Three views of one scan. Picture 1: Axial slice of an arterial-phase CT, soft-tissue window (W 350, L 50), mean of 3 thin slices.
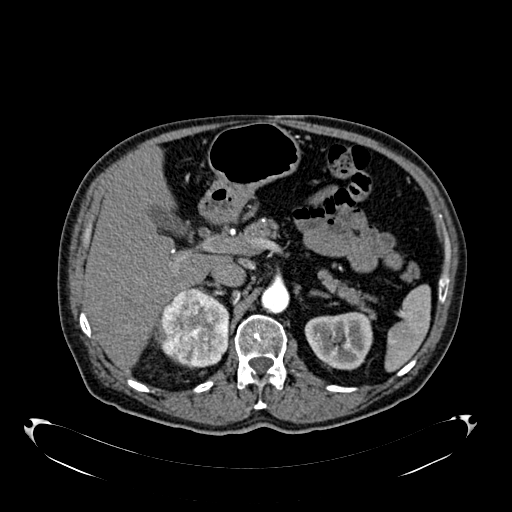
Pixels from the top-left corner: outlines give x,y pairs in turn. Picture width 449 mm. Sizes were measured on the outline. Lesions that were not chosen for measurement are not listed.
- Right renal mass: 71 × 63 mm; outline (187,289,198,289,212,296,224,305,228,314,227,348,220,361,210,366,185,366,170,359,162,348,164,336,161,323,164,308,172,297)
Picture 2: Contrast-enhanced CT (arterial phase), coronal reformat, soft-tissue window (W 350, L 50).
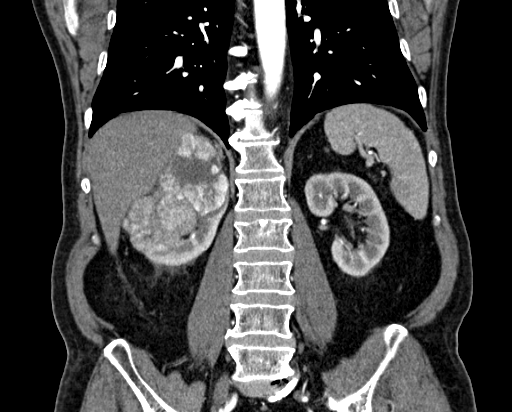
| Finding | Details | Position |
|---|---|---|
| Mass in the right kidney | 66 mm in long axis | outline (161,188,163,192,183,201,195,210,195,230,183,236,187,243,156,255,147,255,132,247,122,224,133,200) |
| Right renal mass | 73 × 57 mm | outline (186,132,209,138,220,155,229,195,228,201,214,210,197,211,176,196,165,192,159,182,162,168,171,159) |
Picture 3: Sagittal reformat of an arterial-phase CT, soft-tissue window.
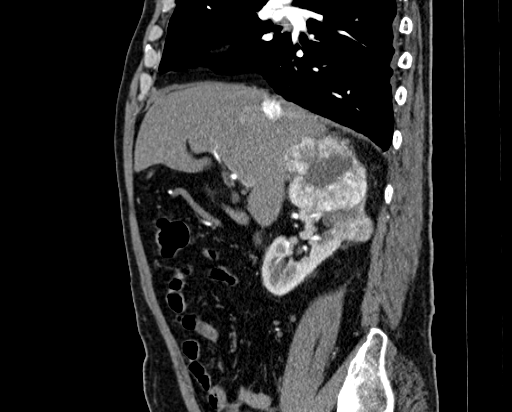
| Finding | Details | Position |
|---|---|---|
| Right renal mass | 81 × 70 mm | outline (331,135,341,138,365,169,367,189,363,201,351,208,328,211,298,208,288,194,293,176,284,167,283,154,288,147,299,143,303,137) |
| Edge of the mass in the right kidney | 38 mm in long axis | outline (339,213,360,213,370,218,373,231,366,240,353,241,330,231,332,218) |
In three dimensions the right renal mass is 71 × 63 mm across and 70 mm from top to bottom, with a volume near 150 mL.
The right renal mass proved to be clear cell renal cell carcinoma.